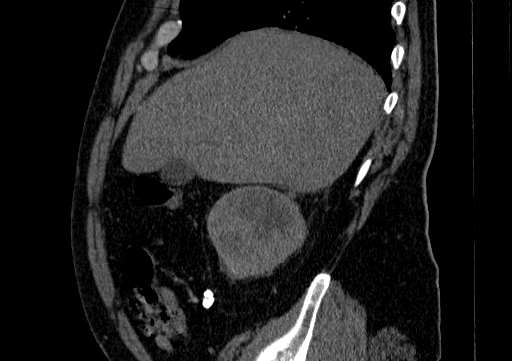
Sagittal reformat of a contrast-enhanced CT (delayed phase), soft-tissue window (W 450, L 110).
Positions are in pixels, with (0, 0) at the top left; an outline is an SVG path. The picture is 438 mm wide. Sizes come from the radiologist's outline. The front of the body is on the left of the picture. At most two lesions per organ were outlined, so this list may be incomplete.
A mass in the right kidney is seen (87 mm in long axis, about 45 HU); outline M238 186H260L276 190L298 207L305 221L301 247L294 249L289 258L259 276L245 277L224 265L210 240L206 215L222 195Z.
The mass in the right kidney proved to be renal cell carcinoma of the clear cell type.